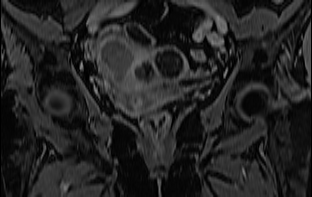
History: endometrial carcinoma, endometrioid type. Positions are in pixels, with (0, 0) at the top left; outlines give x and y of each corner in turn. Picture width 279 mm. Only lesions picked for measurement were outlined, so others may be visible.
The picture shows the uterus (wall and tumor together), 8.9 cm in long axis; <outline>108 36 124 38 140 47 177 47 184 53 189 66 186 79 178 83 178 90 182 97 167 102 157 111 129 115 117 108 116 96 105 84 104 76 95 68 96 47</outline>.
Coronal reformat of a post-contrast fat-suppressed T1-weighted MRI.